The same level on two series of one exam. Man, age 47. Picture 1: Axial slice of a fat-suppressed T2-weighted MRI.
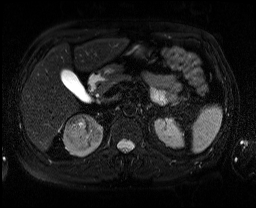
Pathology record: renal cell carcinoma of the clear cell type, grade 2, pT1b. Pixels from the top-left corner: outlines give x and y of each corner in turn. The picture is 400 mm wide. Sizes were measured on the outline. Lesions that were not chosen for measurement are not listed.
- Right renal mass: 61 × 59 mm; <outline>76 114 85 114 93 118 99 124 101 130 98 141 92 147 86 150 76 150 68 147 64 137 65 123 69 117</outline>
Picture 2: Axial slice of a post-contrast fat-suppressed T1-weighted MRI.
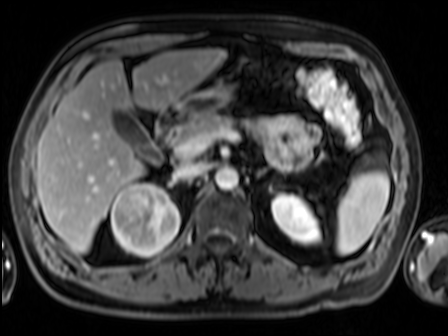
- Right renal mass: 61 × 58 mm; <outline>144 183 162 189 176 214 176 227 171 237 161 246 150 249 138 249 130 246 119 235 112 222 112 210 116 198 122 190 135 184</outline>